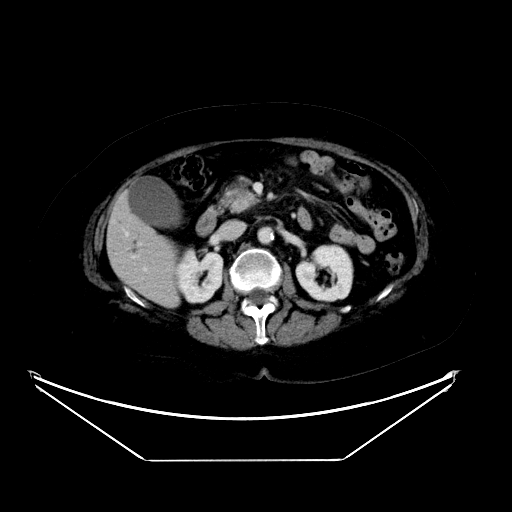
TECHNIQUE: Axial slice of a contrast-enhanced CT, soft-tissue window (W 300, L 70).
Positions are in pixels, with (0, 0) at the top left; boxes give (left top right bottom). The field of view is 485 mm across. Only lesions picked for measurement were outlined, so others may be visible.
FINDINGS: The picture shows a tumor in the head of the pancreas, 17 × 16 mm, averaging 40 HU; box (231 181 247 196).
IMPRESSION: Pathology of the tumor in the head of the pancreas: ductal adenocarcinoma of the pancreas.